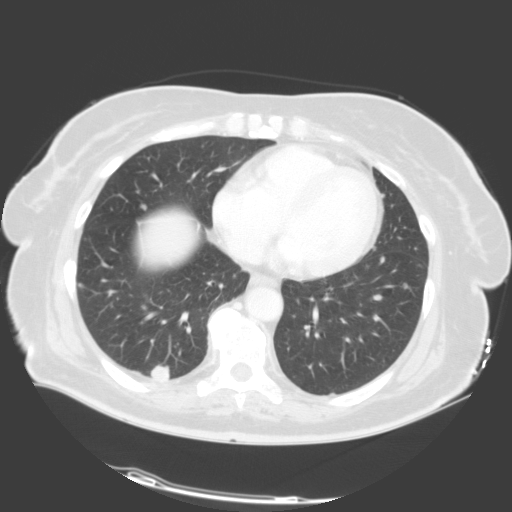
Picture 1: Axial slice of a CT through the chest, lung window (W 1500, L −600), mean of 3 thin slices.
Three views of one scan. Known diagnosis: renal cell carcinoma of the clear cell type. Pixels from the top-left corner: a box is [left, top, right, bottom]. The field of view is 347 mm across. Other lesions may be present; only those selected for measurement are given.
Measured lesion:
- Lesion in the right lung: 13 × 9 mm; box [151, 367, 168, 379]
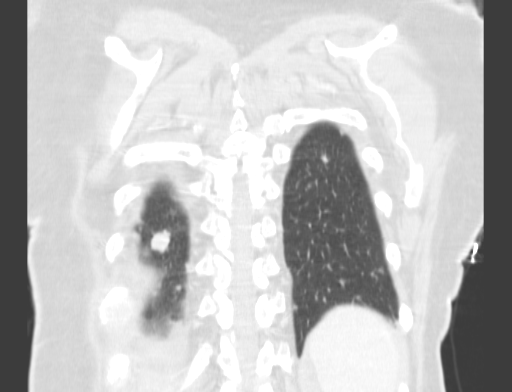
Picture 2: CT, coronal reformat, lung window (W 1500, L −600).
- Lesion in the right lung: 16 × 12 mm; box [151, 231, 169, 251]
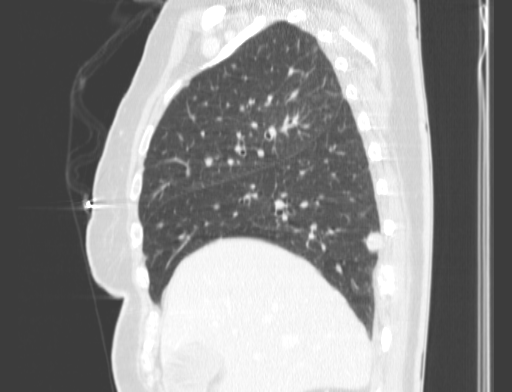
Picture 3: Sagittal reformat of a CT, lung window (W 1500, L −600).
- Lesion in the right lung: 15 × 9 mm; box [367, 231, 379, 251]
Whole lesion in the right lung: 13 × 9 × 14 mm (long axis, short axis, height); volume about 0.9 mL.